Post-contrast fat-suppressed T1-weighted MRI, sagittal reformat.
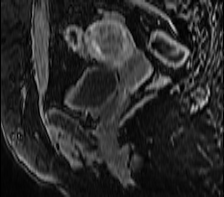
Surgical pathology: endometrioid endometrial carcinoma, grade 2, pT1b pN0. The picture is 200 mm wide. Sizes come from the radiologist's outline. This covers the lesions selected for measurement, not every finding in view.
- Uterus with the tumor inside it: 6.8 × 4.3 cm